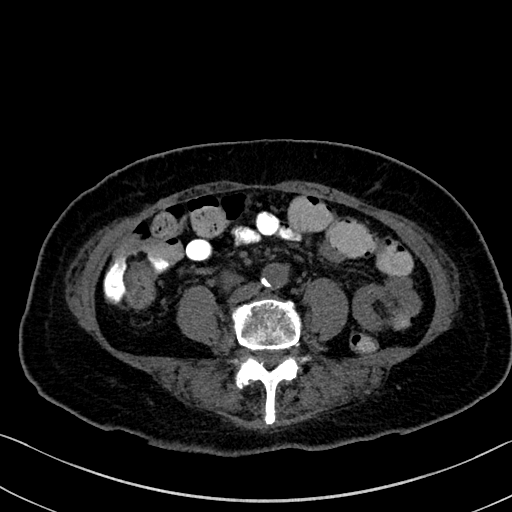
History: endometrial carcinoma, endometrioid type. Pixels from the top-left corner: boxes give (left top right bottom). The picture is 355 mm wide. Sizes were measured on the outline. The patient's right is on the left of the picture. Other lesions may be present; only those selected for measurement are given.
- Right retroperitoneal lymph node: 18 × 15 mm; box (220 269 243 292)
CT, axial slice, soft-tissue window.